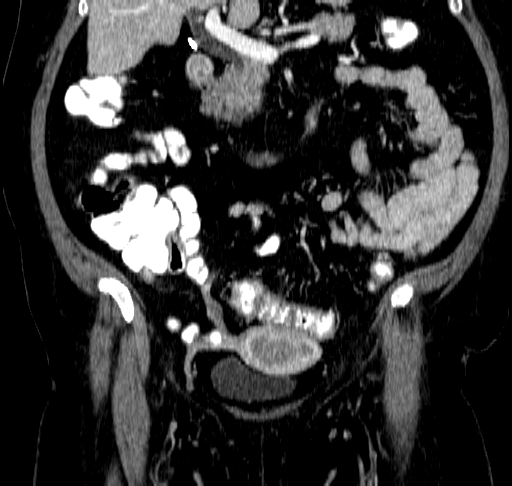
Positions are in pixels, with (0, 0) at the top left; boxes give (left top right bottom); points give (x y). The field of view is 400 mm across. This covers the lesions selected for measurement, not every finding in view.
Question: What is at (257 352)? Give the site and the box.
Answer: Region outlined for the mass in the uterus; box (247 336 314 363).
Tissue diagnosis of the mass in the uterus: endometrial carcinoma, endometrioid type.
Contrast-enhanced CT, coronal reformat, soft-tissue window (W 300, L 70).